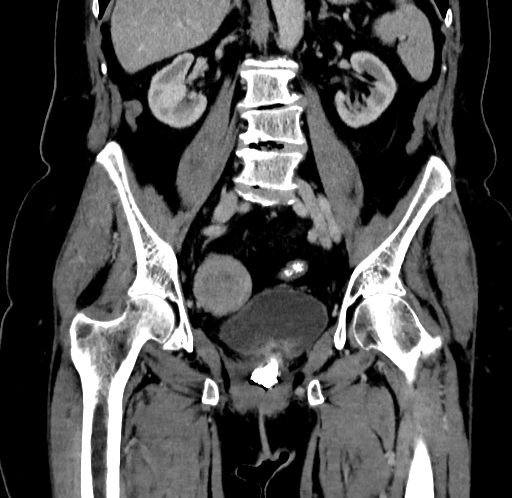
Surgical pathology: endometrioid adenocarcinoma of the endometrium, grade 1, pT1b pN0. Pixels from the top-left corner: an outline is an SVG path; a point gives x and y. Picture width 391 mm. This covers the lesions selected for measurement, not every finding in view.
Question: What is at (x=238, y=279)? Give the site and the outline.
Answer: Uterus with the tumor inside it, 49 mm in long axis; outline M211 253L226 254L234 258L250 276L251 293L237 310L221 315L204 310L194 294L195 275Z.
Coronal reformat of a contrast-enhanced CT (venous phase), soft-tissue window.